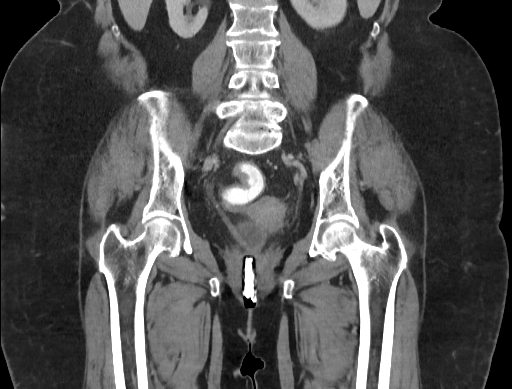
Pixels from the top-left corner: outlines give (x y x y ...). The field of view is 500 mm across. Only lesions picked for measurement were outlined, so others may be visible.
- Tumor-bearing uterus: 5.4 × 2.8 cm, mean 50 HU; outline (266 195 286 203 286 208 282 212 285 216 284 223 259 223 243 211 232 211 233 209 250 205)
The tumor in the uterus proved to be endometrial carcinoma, endometrioid type.
Venous-phase CT, coronal reformat, soft-tissue window (W 400, L 40).